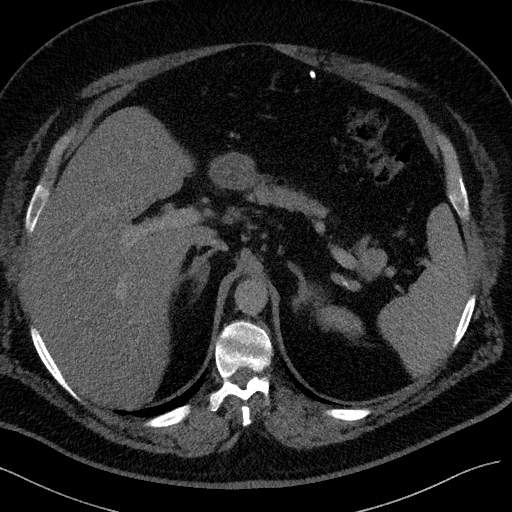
Picture 1: CT, axial slice, soft-tissue window (W 450, L 110).
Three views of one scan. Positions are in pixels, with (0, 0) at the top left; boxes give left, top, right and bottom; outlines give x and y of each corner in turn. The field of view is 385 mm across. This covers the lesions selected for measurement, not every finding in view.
FINDINGS:
1. Right adrenal lesion: 17 × 14 mm, averaging 30 HU; <outline>199 255 204 256 208 259 210 265 210 272 209 274 200 275 194 272 192 267 192 260 194 257</outline>.
2. The edge of the abdominal lymph node is seen (5 mm in short axis); <box>397 230 404 237</box>.
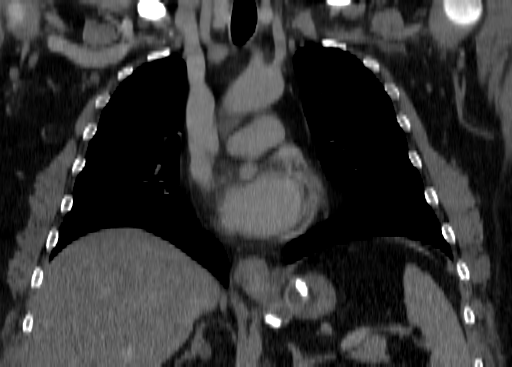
Picture 2: CT, coronal reformat, soft-tissue window (W 450, L 110).
FINDINGS: Right adrenal lesion: 20 × 13 mm, averaging 30 HU; <outline>198 335 201 336 210 344 210 357 203 358 194 353 191 349 192 343 195 336</outline>.
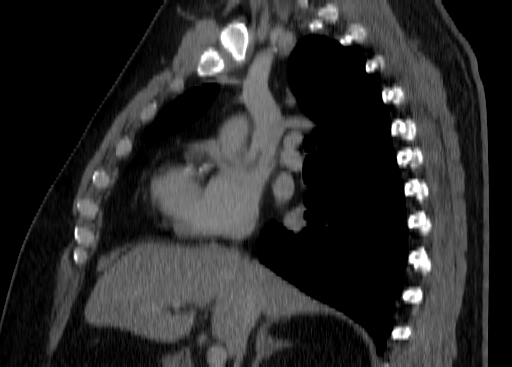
Picture 3: CT, sagittal reformat, soft-tissue window (W 450, L 110).
FINDINGS: A right adrenal lesion is seen (17 mm in long axis, mean 25 HU); <outline>263 336 275 344 271 353 265 358 257 353 256 340</outline>.
Over the whole scan the right adrenal lesion measures 17 × 14 mm across and 18 mm from top to bottom, about 1.9 mL.